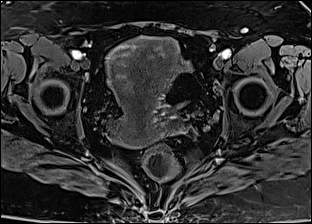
Picture 1: Post-contrast fat-suppressed T1-weighted MRI, axial slice.
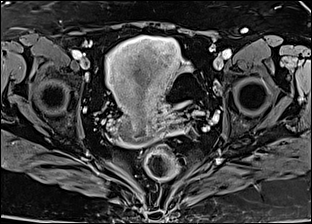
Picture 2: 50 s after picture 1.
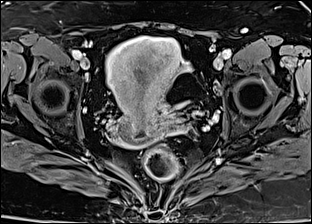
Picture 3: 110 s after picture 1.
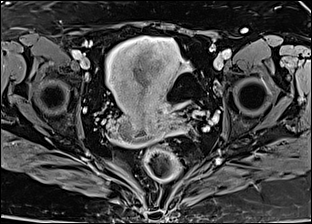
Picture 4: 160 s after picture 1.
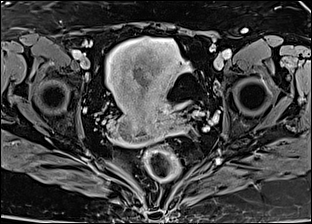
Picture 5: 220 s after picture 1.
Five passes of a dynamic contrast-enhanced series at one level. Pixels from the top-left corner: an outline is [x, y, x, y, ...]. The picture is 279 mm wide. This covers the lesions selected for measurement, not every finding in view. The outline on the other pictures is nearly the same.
- Tumor-bearing uterus: 96 mm in long axis; outline [145, 37, 170, 38, 178, 47, 179, 65, 153, 131, 144, 138, 134, 139, 131, 136, 124, 115, 106, 83, 105, 60, 109, 51, 124, 41]
Compared with picture 1, the tumor-bearing uterus has a signal of 2.1× on picture 2, 2.2× on picture 3, 2.2× on picture 4 and 2.2× on picture 5.
The tumor in the uterus proved to be endometrioid adenocarcinoma of the endometrium.